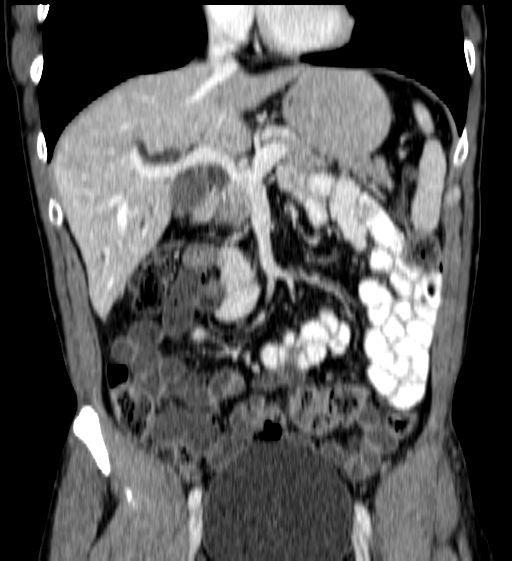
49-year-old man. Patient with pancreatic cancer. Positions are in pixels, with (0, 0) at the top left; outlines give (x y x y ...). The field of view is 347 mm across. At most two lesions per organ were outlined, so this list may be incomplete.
The picture shows a pancreatic mass, 28 × 22 mm, averaging 95 HU; outline (230 188 245 189 245 194 252 207 251 216 246 218 242 224 231 224 226 220 218 220 216 217 215 211 226 199 228 189).
Coronal reformat of a CT, soft-tissue window (W 300, L 70).